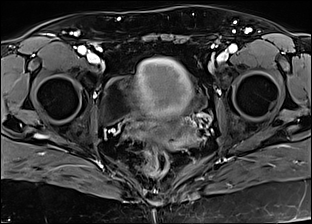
Picture 1: Axial slice of a post-contrast fat-suppressed T1-weighted MRI.
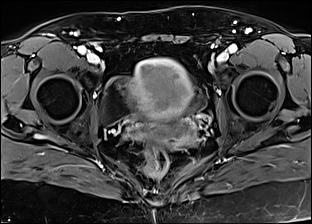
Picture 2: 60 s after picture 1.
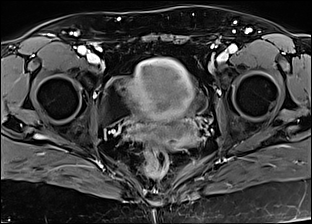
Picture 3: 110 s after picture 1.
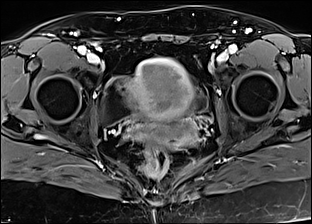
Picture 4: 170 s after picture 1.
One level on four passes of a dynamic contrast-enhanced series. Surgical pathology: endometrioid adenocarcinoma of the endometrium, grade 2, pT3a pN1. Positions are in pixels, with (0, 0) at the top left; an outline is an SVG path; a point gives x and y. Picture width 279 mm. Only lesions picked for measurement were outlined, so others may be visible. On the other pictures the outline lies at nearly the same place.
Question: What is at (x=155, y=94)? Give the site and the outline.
Answer: Tumor-bearing uterus, 60 × 52 mm; outline M148 58H171L178 61L187 74L192 98L184 112L175 118L154 119L141 110L136 101L132 86L136 67Z.